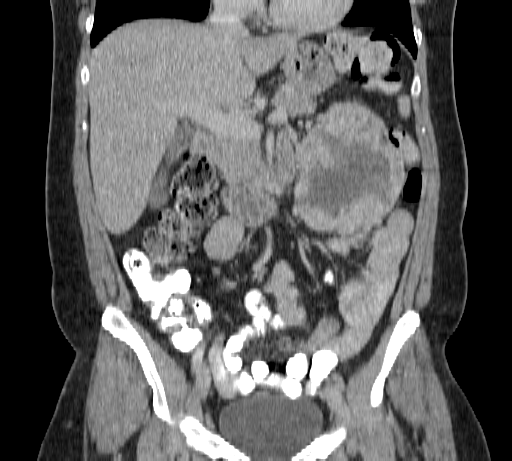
CT, coronal reformat, soft-tissue window (W 400, L 40).
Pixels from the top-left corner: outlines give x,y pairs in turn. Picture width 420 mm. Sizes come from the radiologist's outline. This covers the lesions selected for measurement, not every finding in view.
A tumor in the left kidney is seen (111 mm in long axis, about 60 HU); outline (337,102,358,102,378,114,382,122,381,137,393,146,403,165,403,185,392,211,376,220,368,229,358,233,352,229,338,229,333,233,326,233,320,229,313,229,306,225,301,217,296,200,295,180,302,140,329,107).
Pathology of the tumor in the left kidney: clear cell renal cell carcinoma.